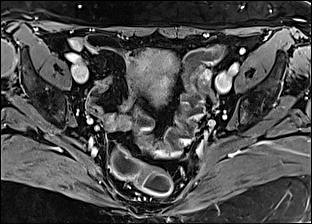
Axial slice of a post-contrast fat-suppressed T1-weighted MRI.
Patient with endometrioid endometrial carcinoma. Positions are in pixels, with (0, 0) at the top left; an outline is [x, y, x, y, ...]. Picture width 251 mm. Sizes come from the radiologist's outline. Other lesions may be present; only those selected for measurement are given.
The picture shows the uterus, 4.7 cm in long axis; outline [147, 49, 168, 51, 176, 60, 177, 70, 168, 97, 162, 105, 151, 103, 137, 87, 132, 74, 132, 62].